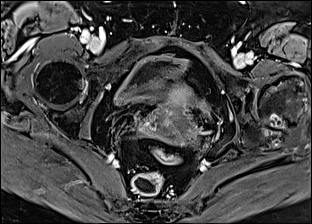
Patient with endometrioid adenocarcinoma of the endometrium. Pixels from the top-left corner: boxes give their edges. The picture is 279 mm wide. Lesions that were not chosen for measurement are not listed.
The edge of the uterus is seen; box (left=171, top=84, right=192, bottom=104).
Post-contrast fat-suppressed T1-weighted MRI, oblique axial slice.